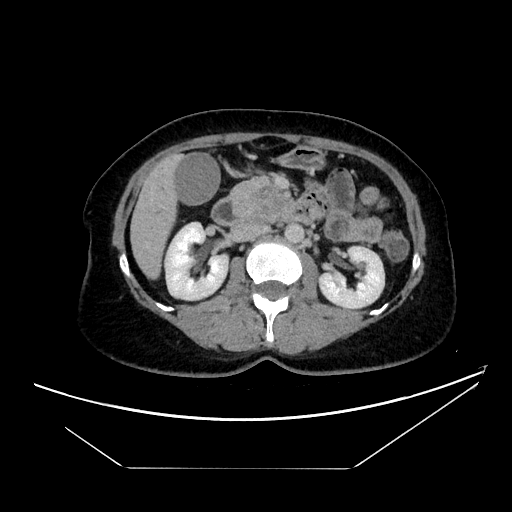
Picture 1: Venous-phase CT, axial slice, soft-tissue window (W 350, L 50).
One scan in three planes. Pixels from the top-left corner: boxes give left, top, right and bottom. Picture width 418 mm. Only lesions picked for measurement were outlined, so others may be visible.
A mass in the head of the pancreas is seen (40 × 30 mm, about 75 HU); <box>239 177 284 216</box>.
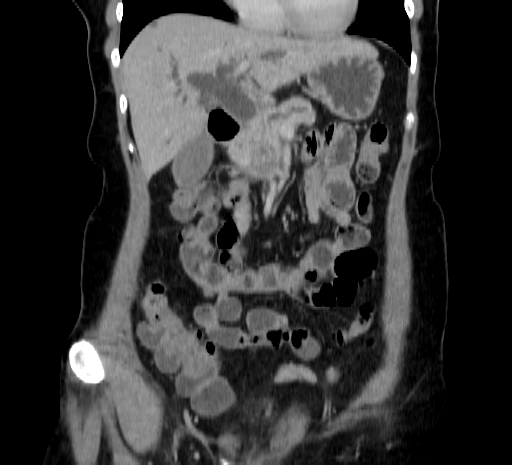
Picture 2: Coronal reformat of a venous-phase CT, soft-tissue window (W 350, L 50).
A mass in the head of the pancreas is seen (49 × 33 mm, mean 75 HU); <box>238 122 284 179</box>.
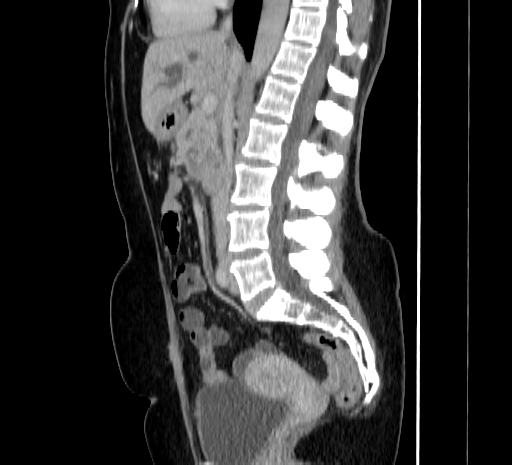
Picture 3: Venous-phase CT, sagittal reformat, soft-tissue window (W 350, L 50).
The picture shows a mass in the head of the pancreas, 50 × 34 mm, mean 75 HU; <box>177 122 216 179</box>.
Over the whole scan the mass in the head of the pancreas measures 40 × 30 mm across and 48 mm from top to bottom, about 24 mL.
Tissue diagnosis of the mass in the head of the pancreas: pancreatic ductal adenocarcinoma.